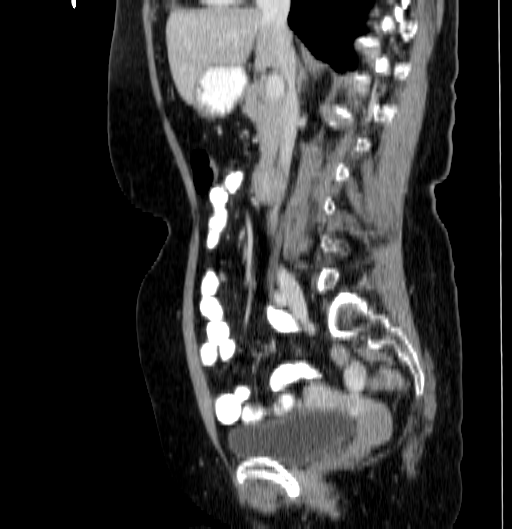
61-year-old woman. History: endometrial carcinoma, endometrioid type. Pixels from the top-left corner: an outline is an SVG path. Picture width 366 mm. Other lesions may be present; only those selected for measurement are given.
The picture shows the region outlined for the tumor in the uterus, 6.9 × 4.7 cm, averaging 80 HU; outline M311 382H323L346 395H360L384 404L390 412L392 425L384 443L374 446L365 457L344 456L345 450L358 435L357 408L343 402L332 406H315L303 397L305 387Z.
CT, sagittal reformat, soft-tissue window (W 350, L 50).